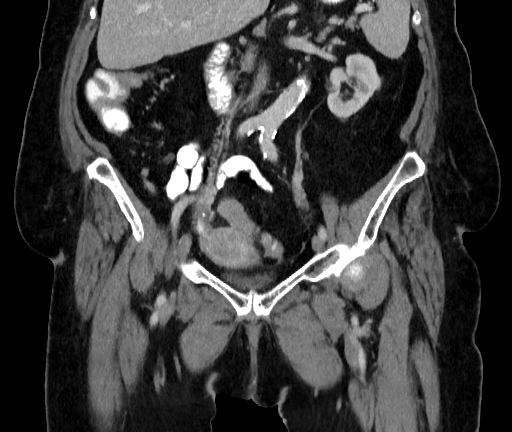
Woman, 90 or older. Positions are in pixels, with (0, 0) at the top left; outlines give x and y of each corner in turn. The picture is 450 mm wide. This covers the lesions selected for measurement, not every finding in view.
[{"finding": "tumor-bearing uterus", "details": "56 × 36 mm", "outline": "<outline>219 227 232 227 235 231 252 239 261 255 257 258 259 263 243 269 221 267 201 250 203 234</outline>"}]
The tumor in the uterus proved to be endometrial carcinoma, endometrioid type.
Contrast-enhanced CT (venous phase), coronal reformat, soft-tissue window.